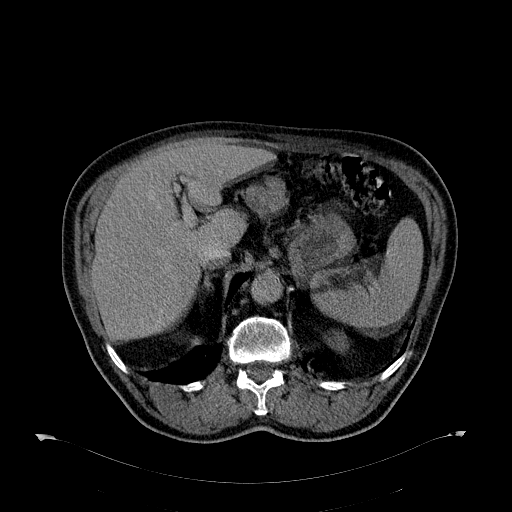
Picture 1: Venous-phase CT, axial slice, soft-tissue window, mean of 3 thin slices.
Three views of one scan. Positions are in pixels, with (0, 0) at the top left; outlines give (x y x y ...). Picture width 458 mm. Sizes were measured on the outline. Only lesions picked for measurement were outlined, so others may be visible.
- Retroperitoneal lymph node: 13 mm in short axis; outline (271 245 278 245 283 252 281 258 278 261 271 260 268 253 268 247)
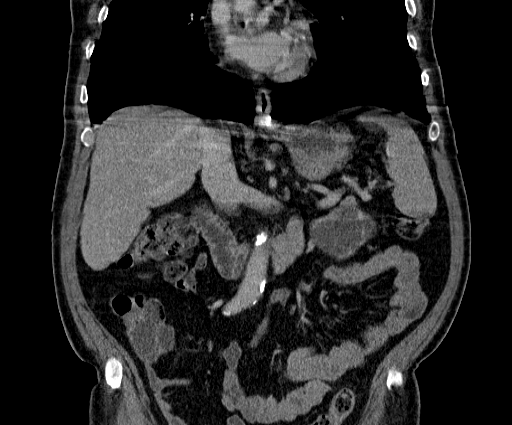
Picture 2: Venous-phase CT, coronal reformat, soft-tissue window.
- Retroperitoneal lymph node: 8 mm in short axis; outline (269 143 279 143 283 148 279 151 272 151 268 148)
- Left renal mass: 57 × 43 mm; outline (339 209 358 210 372 220 375 226 374 233 361 239 354 253 347 256 331 256 324 253 312 233 312 226)
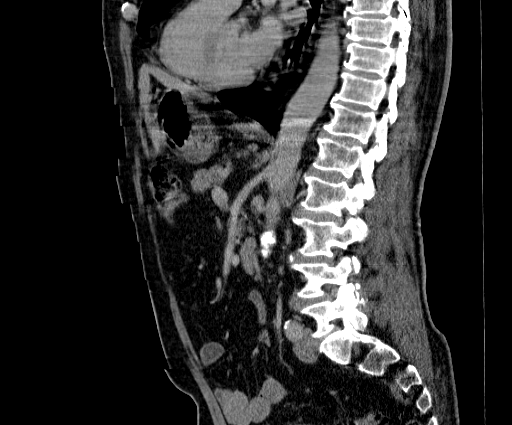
Picture 3: Contrast-enhanced CT (venous phase), sagittal reformat, soft-tissue window (W 400, L 90).
- Retroperitoneal lymph node: 15 × 8 mm; outline (248 143 256 143 261 148 257 151 251 151 245 148)
Whole retroperitoneal lymph node: 16 × 13 × 8 mm (long axis, short axis, height); volume about 0.8 mL.
The left renal mass proved to be clear cell renal cell carcinoma.